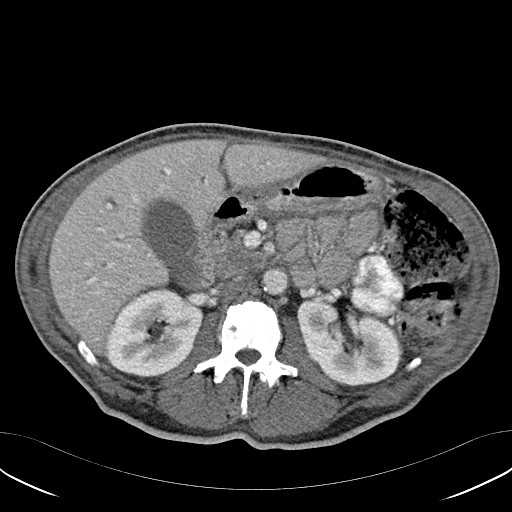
Picture 1: Axial slice of a contrast-enhanced CT (venous phase), soft-tissue window (W 300, L 70).
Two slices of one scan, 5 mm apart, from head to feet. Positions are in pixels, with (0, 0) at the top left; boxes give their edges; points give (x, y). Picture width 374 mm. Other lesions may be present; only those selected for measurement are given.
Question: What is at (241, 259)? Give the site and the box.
Answer: Mass in the pancreas, 2.5 × 2.3 cm, about 60 HU; box (left=222, top=243, right=253, bottom=276).
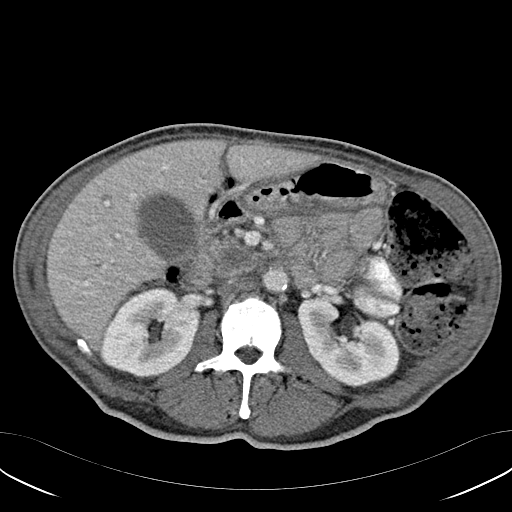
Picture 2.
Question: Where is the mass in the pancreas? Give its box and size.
Answer: Box (left=217, top=240, right=251, bottom=276), 2.8 × 2.6 cm, about 55 HU.